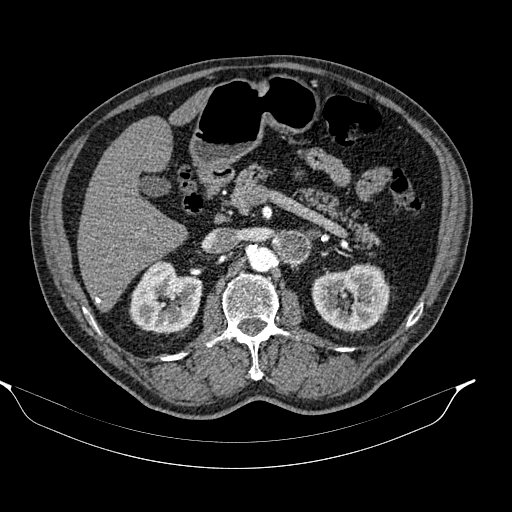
Picture 1: Axial slice of an arterial-phase CT, soft-tissue window (W 400, L 40).
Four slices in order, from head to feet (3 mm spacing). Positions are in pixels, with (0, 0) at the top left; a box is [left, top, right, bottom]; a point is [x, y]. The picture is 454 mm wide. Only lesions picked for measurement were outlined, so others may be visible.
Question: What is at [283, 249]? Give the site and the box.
Answer: Retroperitoneal lymph node, 37 × 31 mm, mean 55 HU; box [272, 229, 311, 263].
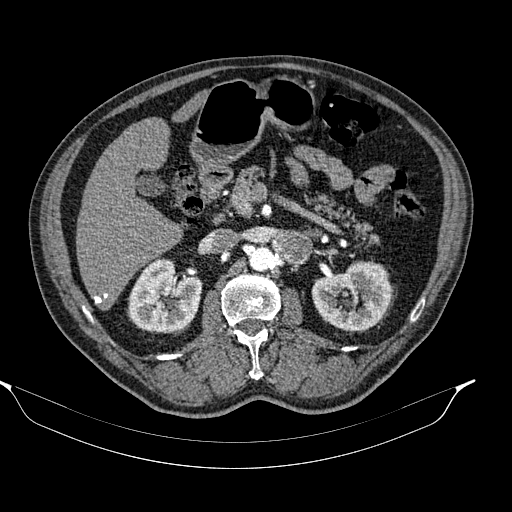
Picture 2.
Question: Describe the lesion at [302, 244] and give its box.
Answer: Retroperitoneal lymph node, 29 mm in short axis, about 60 HU; box [272, 230, 312, 262].
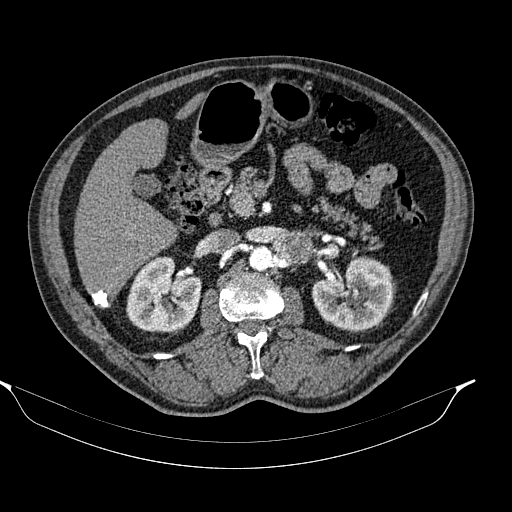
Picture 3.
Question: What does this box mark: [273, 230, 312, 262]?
Answer: Retroperitoneal lymph node, 28 mm in short axis, averaging 65 HU.
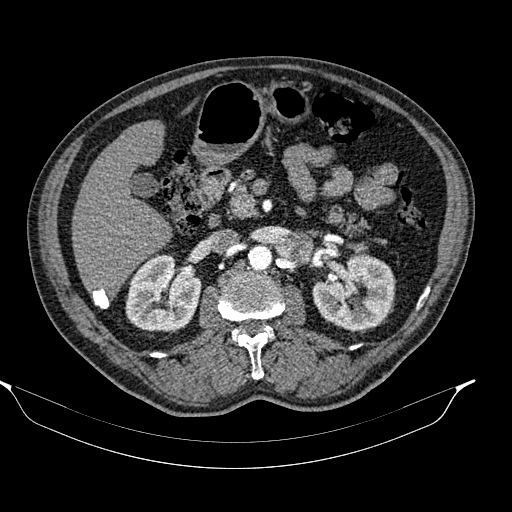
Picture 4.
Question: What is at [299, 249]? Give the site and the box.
Answer: Retroperitoneal lymph node, 26 mm in short axis, about 70 HU; box [277, 233, 314, 262].